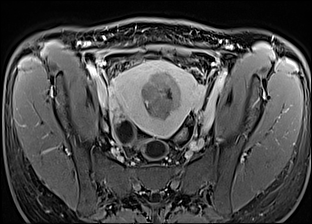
Picture 1: Oblique axial slice of a post-contrast fat-suppressed T1-weighted MRI.
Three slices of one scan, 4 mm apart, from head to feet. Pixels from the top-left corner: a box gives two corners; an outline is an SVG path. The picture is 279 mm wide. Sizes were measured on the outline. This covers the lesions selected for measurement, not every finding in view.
FINDINGS:
1. A right iliac lymph node is seen (13 × 6 mm); outline M101 118L108 126L107 131L101 127L100 122Z.
2. Uterus (wall and tumor together): 77 × 68 mm; outline M143 62H170L193 76L198 84L197 97L189 112L168 137L154 136L141 129L125 112L114 93L113 82L116 77Z.
3. Edge of the left iliac lymph node: 4 mm in short axis; box x1=198 y1=111 x2=202 y2=123.
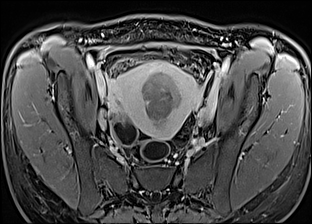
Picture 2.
FINDINGS:
1. The picture shows a right iliac lymph node, 20 × 8 mm; outline M101 108L105 109L106 112V128L104 130L100 128L98 122V113Z.
2. The picture shows the uterus (wall and tumor together), 78 mm in long axis; outline M165 62L194 78L198 98L173 137L166 139L153 137L140 130L116 98L113 85L118 76L144 63Z.
3. The picture shows a left iliac lymph node, 7 mm in short axis; outline M205 107L206 111L204 122L199 126L197 124V113L200 108Z.
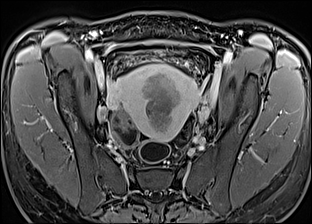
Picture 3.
FINDINGS:
1. Right iliac lymph node: 9 mm in short axis; outline M98 106H103L106 108V113L103 121L99 123L96 116V112Z.
2. The uterus (wall and tumor together) is seen (74 × 68 mm); outline M146 65H168L194 79L198 96L175 136L163 141L140 131L128 115L117 91L119 77Z.
3. Left iliac lymph node: 26 × 11 mm; outline M202 96H206L208 98L207 106L209 109V114L205 122L200 124L198 119L197 112L202 108L203 104L201 100Z.
IMPRESSION: Pathology of the tumor in the uterus: endometrioid endometrial carcinoma.